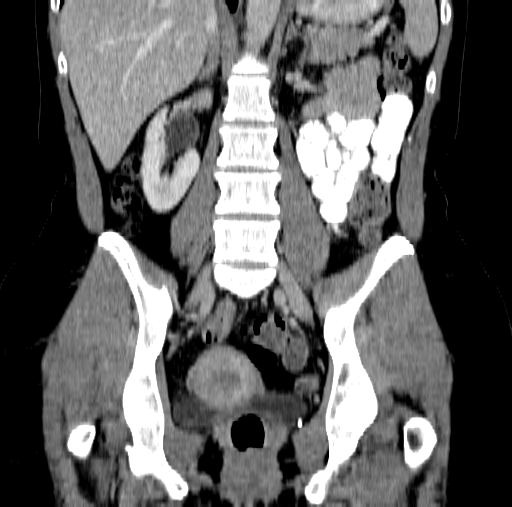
Coronal reformat of a contrast-enhanced CT, soft-tissue window (W 300, L 70).
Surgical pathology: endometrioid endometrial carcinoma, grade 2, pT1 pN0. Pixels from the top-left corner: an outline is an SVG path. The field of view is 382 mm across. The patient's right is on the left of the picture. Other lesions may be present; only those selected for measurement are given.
[{"finding": "uterus (wall and tumor together)", "details": "5.9 × 5.3 cm", "outline": "M211 346L234 347L253 363L264 386L261 393L250 395L246 405L232 411V417H224L211 409L186 384L188 371L193 363L197 360L199 354Z"}]